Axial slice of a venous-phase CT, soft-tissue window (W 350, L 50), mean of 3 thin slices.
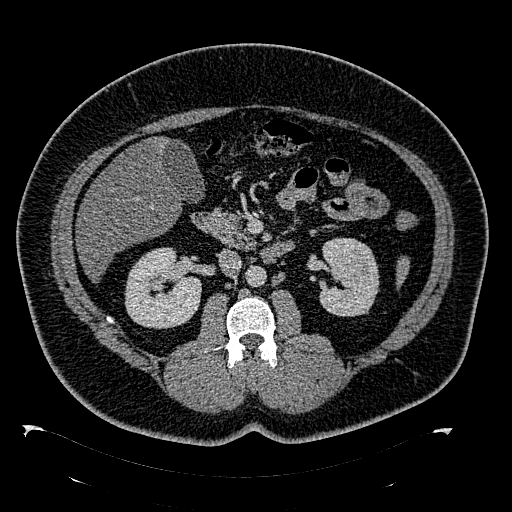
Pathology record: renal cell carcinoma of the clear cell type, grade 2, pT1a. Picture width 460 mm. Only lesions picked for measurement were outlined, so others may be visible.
The picture shows a mass in the left kidney, 36 × 33 mm, averaging 85 HU.